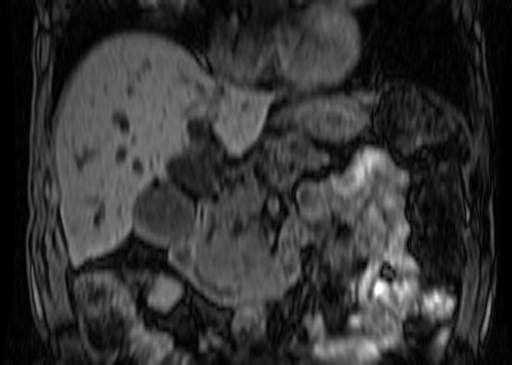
Fat-suppressed T1-weighted MRI, coronal reformat.
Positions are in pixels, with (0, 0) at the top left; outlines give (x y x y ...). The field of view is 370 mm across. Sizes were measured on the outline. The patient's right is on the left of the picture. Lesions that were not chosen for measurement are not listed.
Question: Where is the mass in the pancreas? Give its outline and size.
Answer: Outline (228 232 238 236 249 232 262 241 272 241 264 271 269 284 242 289 235 285 216 285 207 280 203 259 207 255 206 246 213 239 212 233), 5.5 cm in long axis.